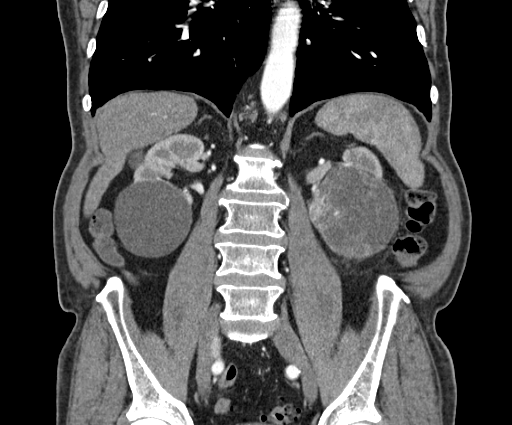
Contrast-enhanced CT (arterial phase), coronal reformat, soft-tissue window.
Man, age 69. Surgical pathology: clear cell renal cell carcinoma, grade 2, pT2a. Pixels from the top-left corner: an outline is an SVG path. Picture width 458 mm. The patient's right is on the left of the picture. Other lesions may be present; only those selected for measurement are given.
Measured lesion: Left renal mass: 8.6 cm in long axis; outline M337 166H355L372 173L385 183L392 193L397 211V229L386 247L376 253L357 258L340 256L331 251L313 225L309 213L313 191L326 173Z.